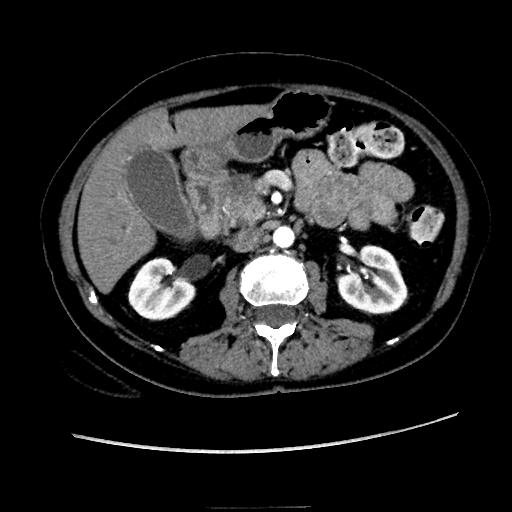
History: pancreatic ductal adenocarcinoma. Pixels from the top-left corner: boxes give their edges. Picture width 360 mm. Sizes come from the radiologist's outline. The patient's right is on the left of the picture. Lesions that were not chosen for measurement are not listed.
- Mass in the head of the pancreas: 32 × 25 mm; box (left=221, top=174, right=255, bottom=209)
Axial slice of a contrast-enhanced CT (arterial phase), soft-tissue window (W 300, L 70).